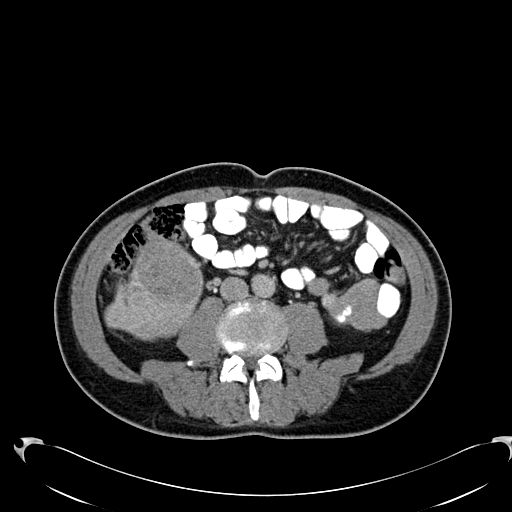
Picture 1: Axial slice of a delayed-phase CT, soft-tissue window, mean of 3 thin slices.
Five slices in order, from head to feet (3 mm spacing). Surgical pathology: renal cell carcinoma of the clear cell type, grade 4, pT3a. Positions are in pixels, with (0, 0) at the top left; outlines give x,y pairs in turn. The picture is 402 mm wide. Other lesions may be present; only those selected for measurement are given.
[{"finding": "outlined region in the right kidney", "outline": "(112,304,123,304,128,306,133,314,132,325,126,327,111,327,107,325,104,315,106,308)"}, {"finding": "right renal mass", "details": "61 × 56 mm", "outline": "(155,242,169,242,181,246,196,262,201,272,201,290,196,304,188,311,176,316,151,317,144,314,130,290,139,256,146,246)"}]
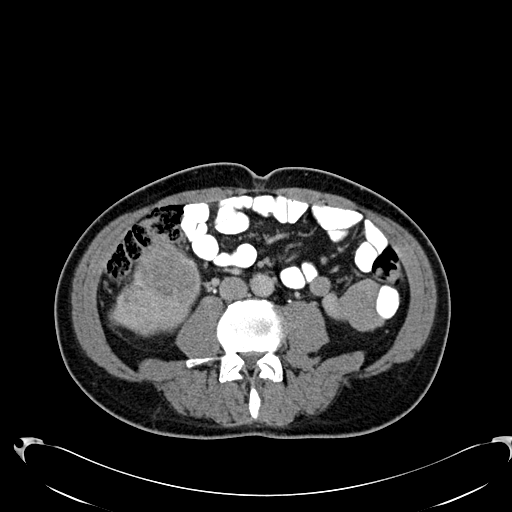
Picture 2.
[{"finding": "edge of the outlined region in the right kidney", "outline": "(115,308,122,309,125,315,124,322,120,324,111,322,109,316,110,312)"}, {"finding": "right renal mass", "details": "56 × 52 mm", "outline": "(161,243,172,246,185,254,198,271,197,294,183,309,174,312,156,311,143,307,139,302,134,282,136,270,144,253,153,245)"}]
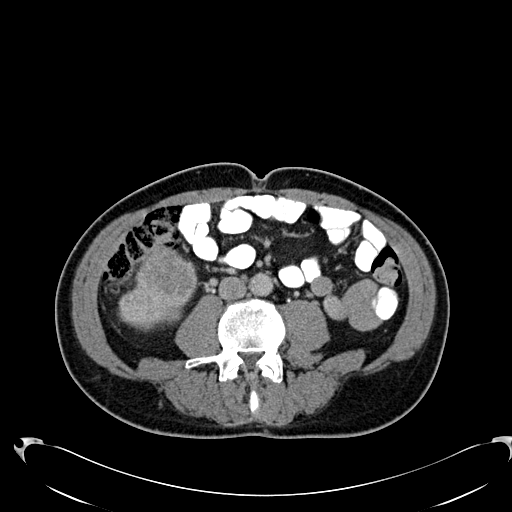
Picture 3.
[{"finding": "edge of the right renal mass", "details": "48 × 45 mm", "outline": "(156,250,172,252,194,270,196,281,193,292,182,305,172,307,148,301,139,289,138,272,145,260)"}]
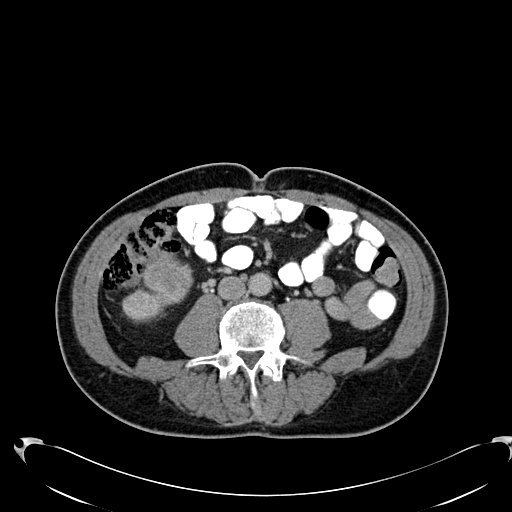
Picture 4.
[{"finding": "edge of the right renal mass", "details": "39 × 35 mm", "outline": "(157,257,169,257,190,270,190,284,182,298,177,302,169,303,164,301,144,284,143,275,146,267,152,259)"}]
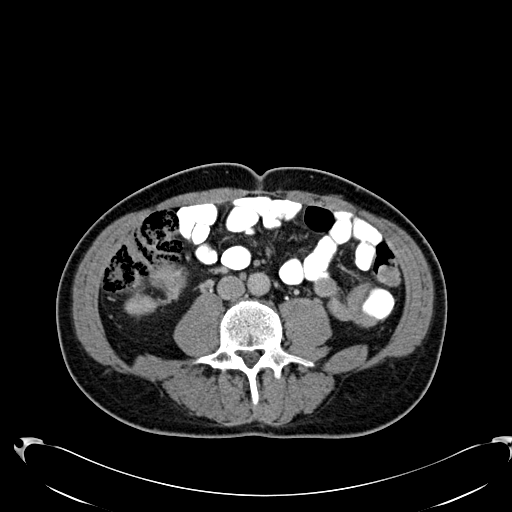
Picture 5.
[{"finding": "outer part of the right renal mass", "details": "29 × 21 mm", "outline": "(161,265,167,265,174,269,179,269,183,272,185,277,185,281,182,287,176,295,172,295,167,292,154,286,151,283,149,278,150,273,155,266)"}]